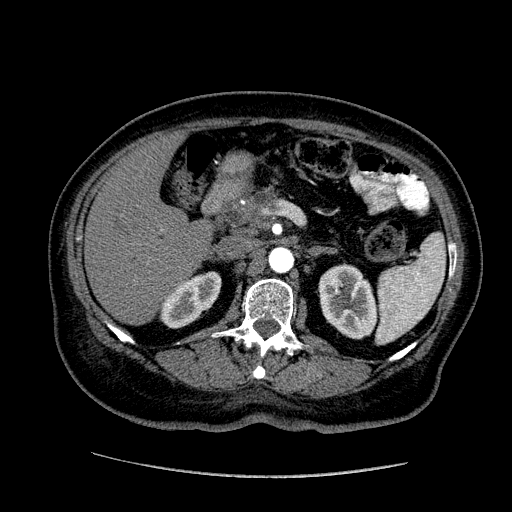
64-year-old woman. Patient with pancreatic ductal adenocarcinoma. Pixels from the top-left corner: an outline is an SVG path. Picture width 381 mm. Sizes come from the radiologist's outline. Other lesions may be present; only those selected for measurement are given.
[{"finding": "mass in the head of the pancreas", "details": "20 × 11 mm", "outline": "M259 207L261 210L260 215L265 217L274 215V220L272 222L267 223L253 221L250 218L249 212L252 208Z"}]
Axial slice of a contrast-enhanced CT, soft-tissue window (W 300, L 70).